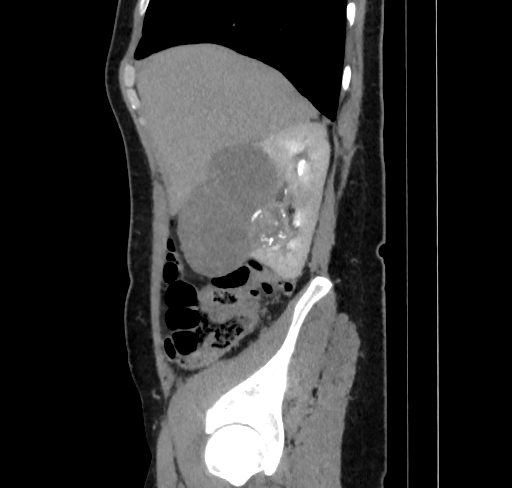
Delayed-phase CT, sagittal reformat, soft-tissue window.
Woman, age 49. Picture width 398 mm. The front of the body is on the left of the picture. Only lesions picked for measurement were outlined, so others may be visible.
A mass in the right kidney is seen (11.1 cm in long axis). Right renal lesion: 4.2 cm in long axis.
Pathology of the mass in the right kidney: clear cell renal cell carcinoma.